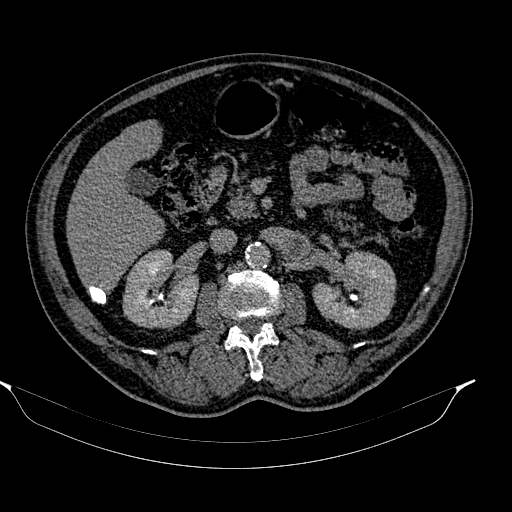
Picture 1: Contrast-enhanced CT, axial slice, soft-tissue window.
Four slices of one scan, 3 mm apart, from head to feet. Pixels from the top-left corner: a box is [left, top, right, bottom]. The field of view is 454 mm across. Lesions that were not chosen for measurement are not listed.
A retroperitoneal lymph node is seen (2.7 × 2.4 cm); box [281, 234, 309, 260].
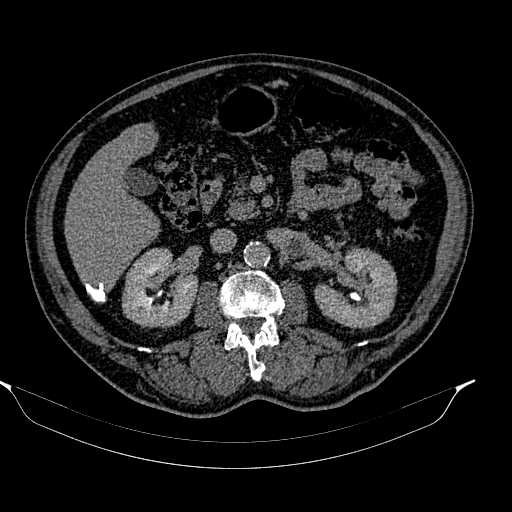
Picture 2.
A retroperitoneal lymph node is seen (2.3 cm in short axis); box [285, 234, 310, 259].
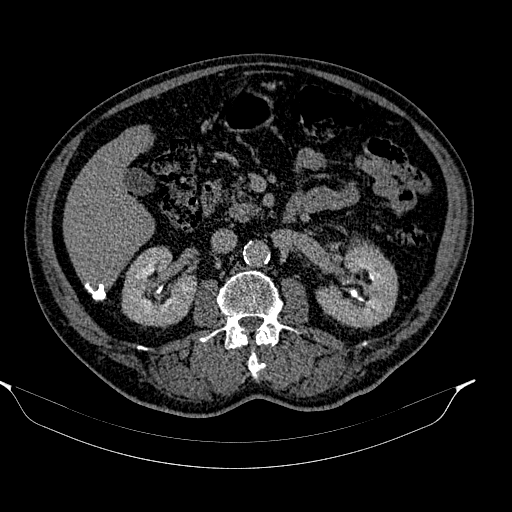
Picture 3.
The picture shows the outer part of the left renal mass, 1.8 × 1.6 cm; box [349, 235, 368, 252].
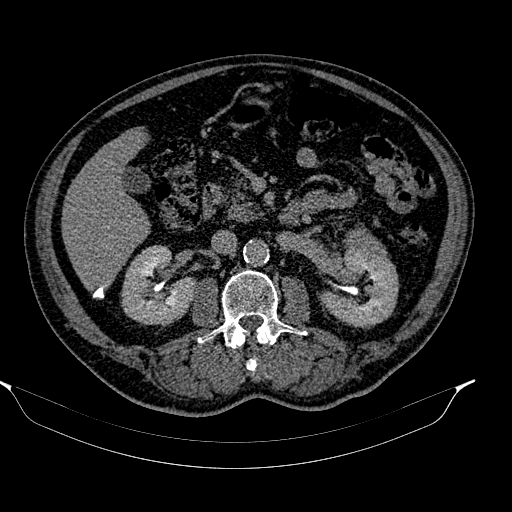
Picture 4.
The picture shows the edge of the left renal mass (part 1 of 2), 1.7 × 1.4 cm; box [341, 268, 358, 283]. The edge of the left renal mass (part 2 of 2) is seen (3.6 × 3.0 cm); box [344, 228, 382, 261].